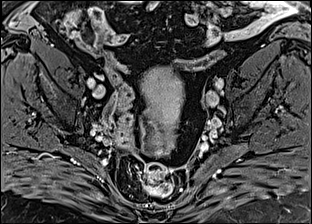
Post-contrast fat-suppressed T1-weighted MRI, axial slice.
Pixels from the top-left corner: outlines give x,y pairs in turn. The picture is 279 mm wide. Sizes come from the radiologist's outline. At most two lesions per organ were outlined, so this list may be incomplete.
The outer part of the uterus is seen (60 × 37 mm); outline (161,66,174,70,183,90,178,125,170,132,164,129,156,111,141,90,141,79,144,72).